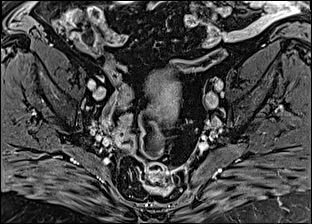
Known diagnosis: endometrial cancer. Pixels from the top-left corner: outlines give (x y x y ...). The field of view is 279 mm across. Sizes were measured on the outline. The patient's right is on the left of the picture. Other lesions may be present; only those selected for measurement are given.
- Edge of the uterus: 52 × 31 mm; outline (158 69 170 73 179 82 181 89 177 119 172 125 165 123 159 104 146 92 144 85 145 76)
Post-contrast fat-suppressed T1-weighted MRI, axial slice.